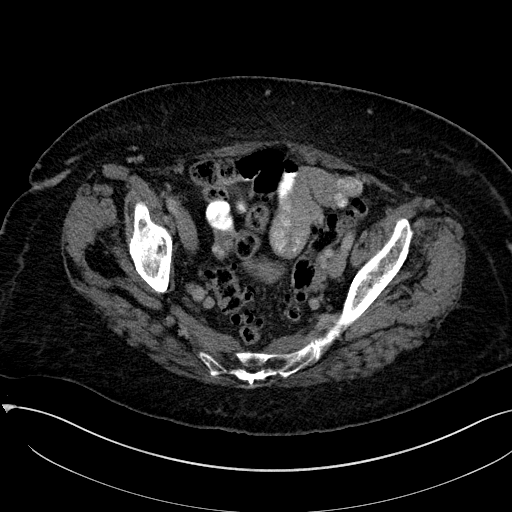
Picture 1: Contrast-enhanced CT, axial slice, soft-tissue window (W 400, L 90).
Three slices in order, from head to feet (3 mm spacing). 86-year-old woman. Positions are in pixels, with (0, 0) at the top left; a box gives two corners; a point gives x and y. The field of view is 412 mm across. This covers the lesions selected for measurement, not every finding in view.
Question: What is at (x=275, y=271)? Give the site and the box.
Answer: Edge of the uterus, 34 × 18 mm; box x1=242 y1=259 x2=282 y2=283.
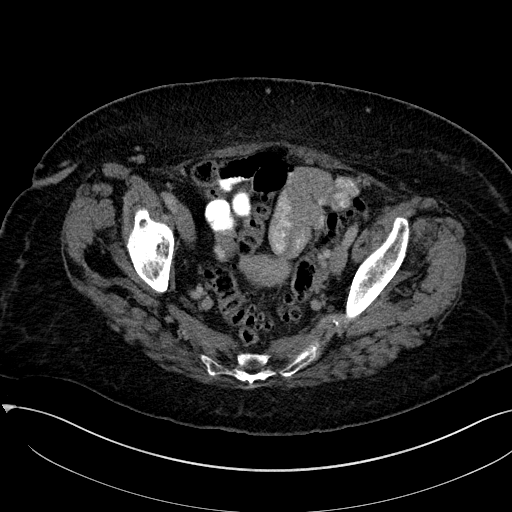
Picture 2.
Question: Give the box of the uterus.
Answer: Box x1=238 y1=255 x2=289 y2=286, 42 × 24 mm.
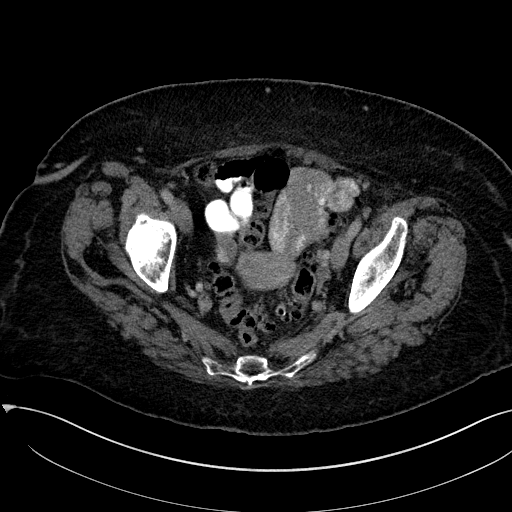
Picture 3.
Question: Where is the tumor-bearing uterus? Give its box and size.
Answer: Box x1=236 y1=251 x2=295 y2=290, 48 × 32 mm.
Pathology of the tumor in the uterus: endometrioid adenocarcinoma of the endometrium.